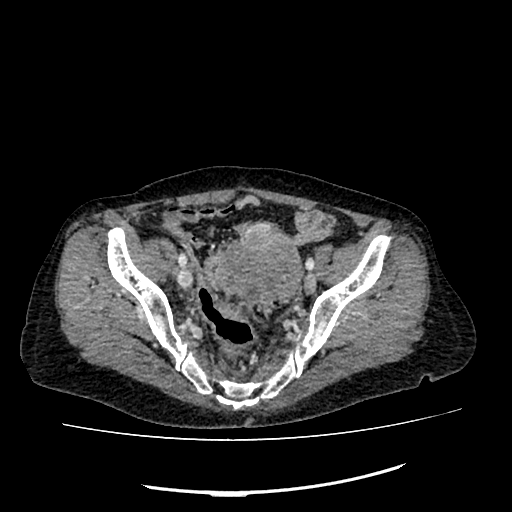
Picture 1: Contrast-enhanced CT, axial slice, soft-tissue window.
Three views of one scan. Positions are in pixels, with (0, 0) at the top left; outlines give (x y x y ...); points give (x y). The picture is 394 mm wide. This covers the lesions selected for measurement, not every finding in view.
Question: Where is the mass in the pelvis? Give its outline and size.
Answer: Outline (277 235 284 236 294 243 301 260 301 271 294 296 283 306 270 307 245 304 235 295 221 289 216 275 216 266 221 252 237 241 260 245), 6.7 × 5.4 cm.
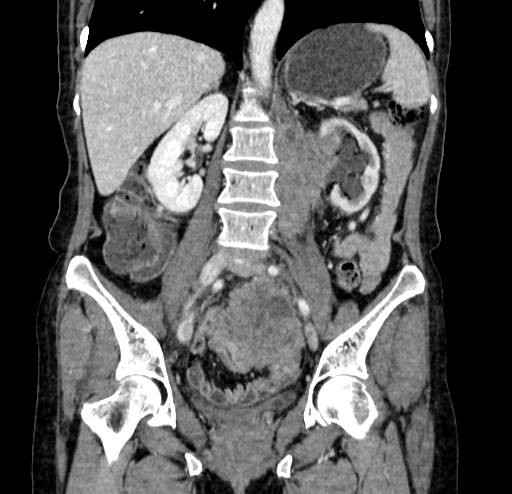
Picture 2: Coronal reformat of a contrast-enhanced CT, soft-tissue window.
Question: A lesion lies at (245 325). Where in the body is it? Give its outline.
Answer: Mass in the pelvis, 7.1 cm in long axis; outline (261 276 273 278 273 283 289 289 297 312 295 314 298 318 299 331 304 337 303 347 269 357 241 357 234 337 217 331 219 327 216 320 229 303 230 292).
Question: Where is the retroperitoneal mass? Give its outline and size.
Answer: Outline (271 116 293 116 298 119 306 131 320 138 332 138 334 144 324 149 333 153 335 160 320 190 323 202 310 212 311 217 317 219 317 222 309 222 312 224 292 232 276 227 275 220 280 213 278 208 281 203 274 183 280 172 277 170 281 166 280 156 274 147 276 131 274 125 269 122), 9.1 × 4.5 cm.
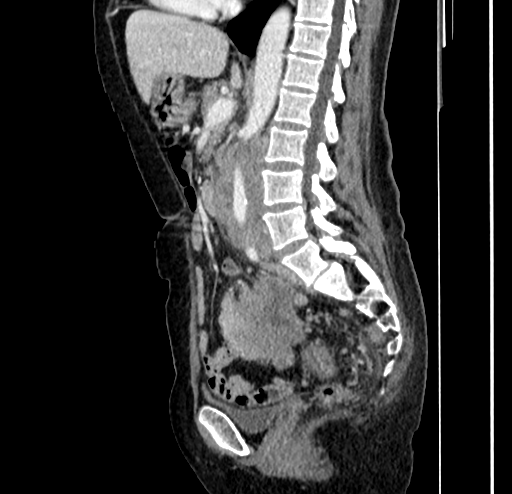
Picture 3: Contrast-enhanced CT, sagittal reformat, soft-tissue window (W 360, L 60).
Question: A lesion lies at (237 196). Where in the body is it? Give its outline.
Answer: Retroperitoneal mass, 9.5 × 4.2 cm; outline (257 136 268 136 270 144 262 155 265 161 260 173 262 185 261 203 263 206 257 208 262 212 261 217 266 224 261 226 269 237 272 258 261 257 258 251 235 247 222 224 217 221 218 215 213 204 216 199 213 191 216 186 214 185 214 180 219 167 215 162 215 153 221 147 245 144 248 139).
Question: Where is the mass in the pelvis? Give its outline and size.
Answer: Outline (258 276 280 277 294 282 297 286 299 297 295 308 305 332 290 347 295 357 265 357 252 347 250 336 237 327 235 319 227 312 238 301 238 292 253 289 259 280), 6.9 × 5.7 cm.
In three dimensions the mass in the pelvis is 7.0 × 5.4 × 6.3 cm (long axis, short axis, height), with a volume near 120 mL.